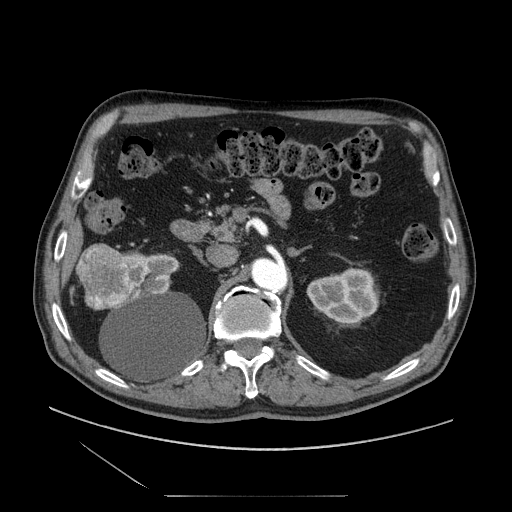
Picture 1: Arterial-phase CT, axial slice, soft-tissue window (W 400, L 50).
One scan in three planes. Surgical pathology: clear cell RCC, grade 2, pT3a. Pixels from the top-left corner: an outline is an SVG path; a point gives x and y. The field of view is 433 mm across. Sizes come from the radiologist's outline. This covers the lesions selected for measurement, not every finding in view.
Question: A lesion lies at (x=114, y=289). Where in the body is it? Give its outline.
Answer: Mass in the right kidney, 56 mm in long axis, about 80 HU; outline M94 244H104L125 257L128 276L133 284L132 289L123 301L103 309H95L86 304L84 299L85 289L76 269L83 252Z.
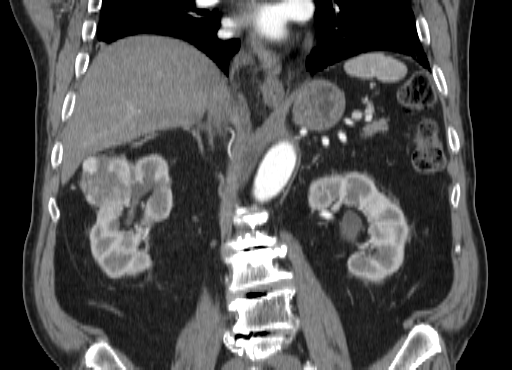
Picture 2: Arterial-phase CT, coronal reformat, soft-tissue window (W 400, L 50).
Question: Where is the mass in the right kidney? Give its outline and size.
Answer: Outline M102 154H125L130 163L132 182L129 200L115 206H93L88 203L80 185L82 164L86 157Z, 52 × 49 mm, about 75 HU.
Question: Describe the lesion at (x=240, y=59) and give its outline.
Answer: Mediastinal lymph node, 12 mm in short axis, about 10 HU; outline M241 50L248 51L254 60V63L252 64H235L233 62L237 53Z.
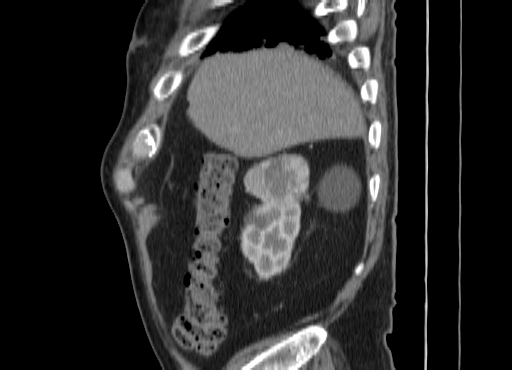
Picture 3: Arterial-phase CT, sagittal reformat, soft-tissue window (W 400, L 50).
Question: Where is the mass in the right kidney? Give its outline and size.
Answer: Outline M293 151L307 160L309 185L305 194L296 203L274 206L250 194L244 185L247 169L266 157H276Z, 58 mm in long axis, about 70 HU.
Whole mass in the right kidney: 57 × 46 × 48 mm (long axis, short axis, height); volume about 62 mL.